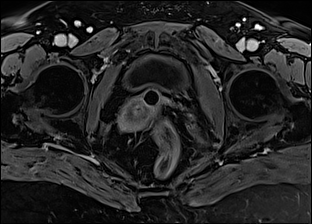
Axial slice of a post-contrast fat-suppressed T1-weighted MRI.
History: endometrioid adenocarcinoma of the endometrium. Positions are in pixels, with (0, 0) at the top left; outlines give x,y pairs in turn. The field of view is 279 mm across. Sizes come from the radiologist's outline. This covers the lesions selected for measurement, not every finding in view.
The edge of the uterus is seen (46 mm in long axis); outline (139,95,147,107,151,108,161,104,157,118,144,129,131,132,119,132,116,122,117,112,128,98).